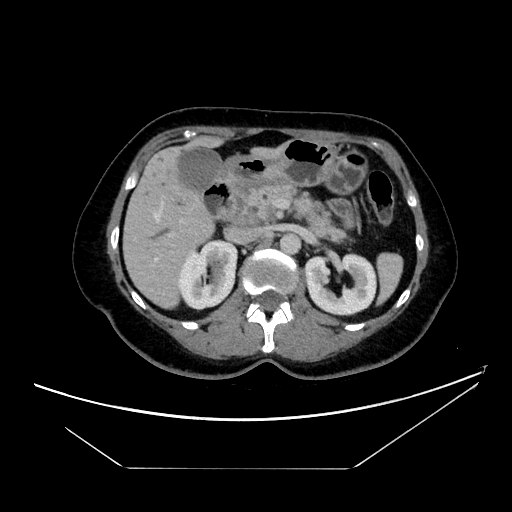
Picture 1: Axial slice of a contrast-enhanced CT (venous phase), soft-tissue window (W 360, L 60).
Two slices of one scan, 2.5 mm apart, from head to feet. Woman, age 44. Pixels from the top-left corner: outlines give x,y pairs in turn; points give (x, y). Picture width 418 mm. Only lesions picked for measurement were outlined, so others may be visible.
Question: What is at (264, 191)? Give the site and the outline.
Answer: Pancreatic head mass, 2.7 × 2.1 cm, mean 100 HU; outline (261,187,267,187,272,192,272,198,266,205,266,217,264,219,261,219,258,217,257,207,246,201,246,195,247,192).
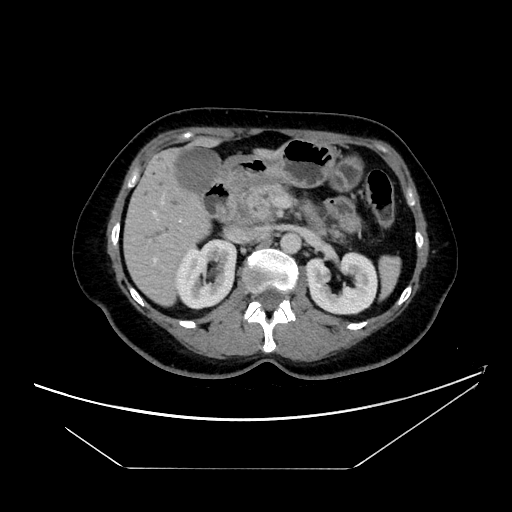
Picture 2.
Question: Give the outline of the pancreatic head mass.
Answer: Outline (258,186,263,187,266,189,269,199,268,213,263,220,253,219,241,200,244,193,252,187), 2.9 cm in long axis, mean 95 HU.
Pathology of the pancreatic head mass: ductal adenocarcinoma of the pancreas.